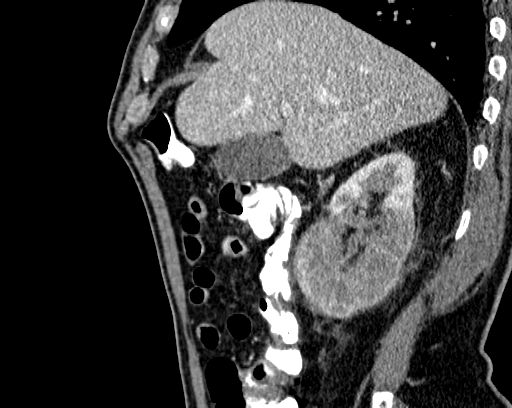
TECHNIQUE: Contrast-enhanced CT (venous phase), sagittal reformat, soft-tissue window.
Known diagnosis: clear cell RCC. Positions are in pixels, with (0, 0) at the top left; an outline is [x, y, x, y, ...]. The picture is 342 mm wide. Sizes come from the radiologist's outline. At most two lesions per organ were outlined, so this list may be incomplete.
FINDINGS: The picture shows the outlined region in the right kidney, 92 × 69 mm; outline [393, 203, 402, 205, 413, 223, 413, 232, 403, 259, 404, 272, 395, 285, 378, 303, 350, 317, 327, 317, 312, 310, 293, 271, 298, 241, 306, 229, 322, 217, 337, 216, 340, 212, 375, 217].